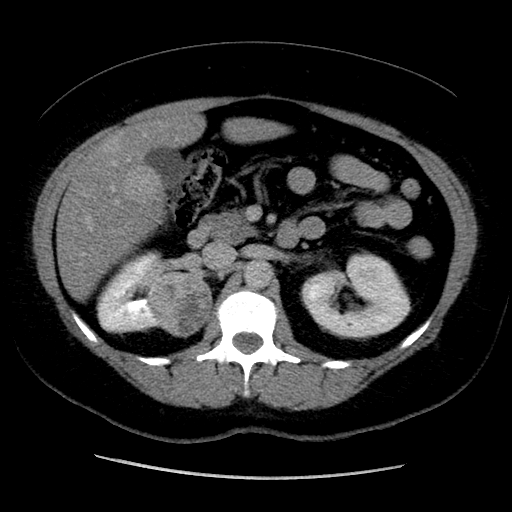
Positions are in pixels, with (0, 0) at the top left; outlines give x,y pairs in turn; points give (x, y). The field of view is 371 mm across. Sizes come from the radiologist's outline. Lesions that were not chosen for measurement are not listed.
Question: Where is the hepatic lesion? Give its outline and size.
Answer: Outline (143,166,149,166,153,169,158,179,160,186,159,191,155,197,144,202,137,202,129,199,124,192,124,181,126,174,132,169), 2.8 cm in long axis, mean 85 HU.
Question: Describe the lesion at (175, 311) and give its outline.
Answer: Right renal mass, 4.8 × 4.5 cm, about 75 HU; outline (168,273,196,275,205,281,210,292,211,301,207,318,198,330,187,336,170,334,154,320,151,313,150,290,157,278).
Axial slice of a delayed-phase CT, soft-tissue window (W 300, L 70).